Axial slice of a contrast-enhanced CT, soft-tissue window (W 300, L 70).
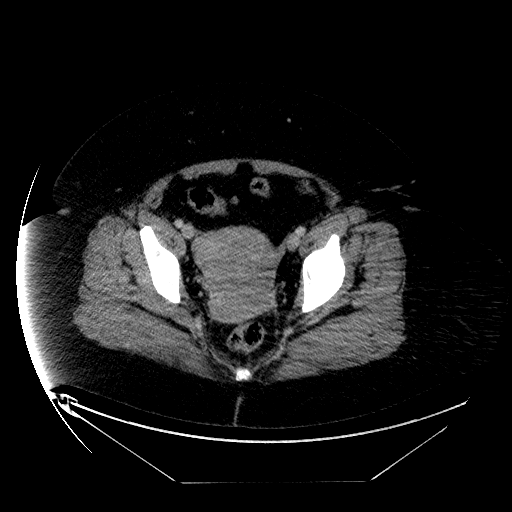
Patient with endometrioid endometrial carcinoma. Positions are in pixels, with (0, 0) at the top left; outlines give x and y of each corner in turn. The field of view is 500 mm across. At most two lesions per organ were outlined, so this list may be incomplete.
FINDINGS: The picture shows a uterine tumor, 47 × 38 mm, averaging 60 HU; <outline>230 233 250 234 260 243 260 254 248 273 239 279 232 276 222 248 224 238</outline>.